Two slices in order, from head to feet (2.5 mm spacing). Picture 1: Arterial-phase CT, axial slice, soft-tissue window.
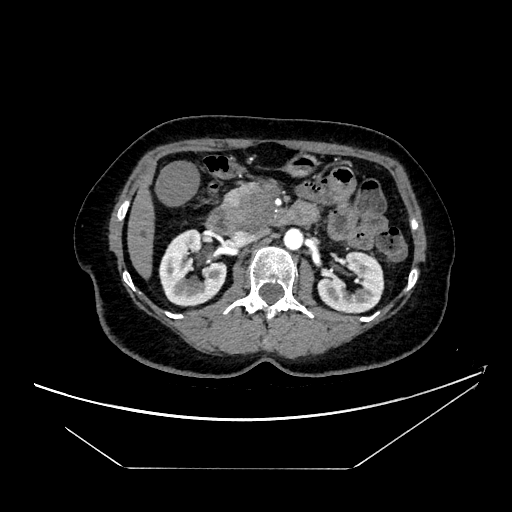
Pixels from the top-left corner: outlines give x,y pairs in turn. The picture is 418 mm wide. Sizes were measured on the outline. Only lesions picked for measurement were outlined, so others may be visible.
[{"finding": "mass in the head of the pancreas", "details": "3.6 × 2.4 cm", "outline": "(248,183,259,184,266,195,266,204,262,208,246,213,238,213,224,204,223,199,224,195,233,189)"}]
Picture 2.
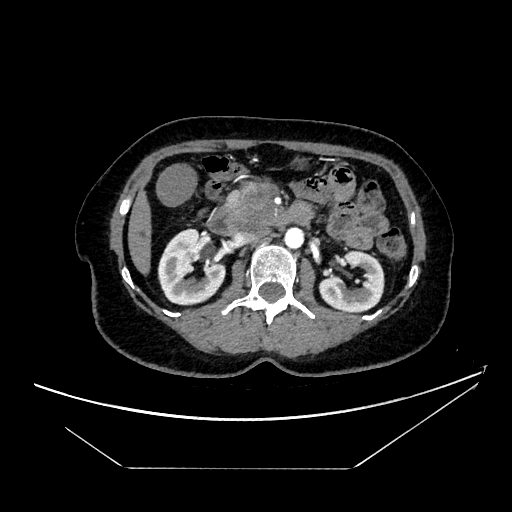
[{"finding": "mass in the head of the pancreas", "details": "3.2 × 2.2 cm", "outline": "(251,182,259,185,264,196,263,203,260,207,257,208,246,207,238,210,234,210,228,208,226,199,230,191,236,189,239,190,242,185)"}]
Tissue diagnosis of the mass in the head of the pancreas: pancreatic ductal adenocarcinoma.